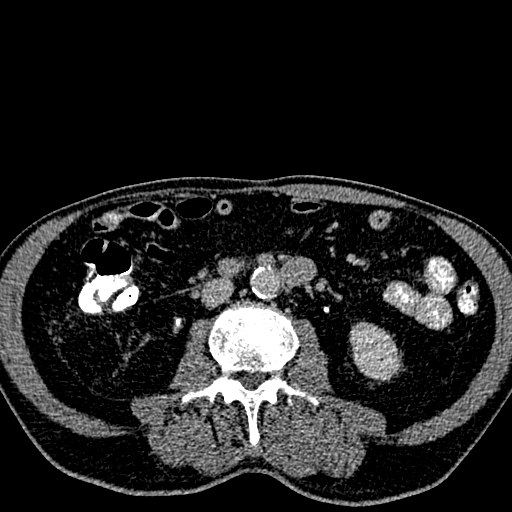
Picture 1: Contrast-enhanced CT (delayed phase), axial slice, soft-tissue window (W 300, L 70).
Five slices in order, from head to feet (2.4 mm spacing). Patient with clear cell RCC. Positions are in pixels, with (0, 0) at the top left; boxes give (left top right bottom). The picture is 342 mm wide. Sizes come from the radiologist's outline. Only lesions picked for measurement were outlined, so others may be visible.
Para-aortic lymph node: 25 × 19 mm; box (281 257 317 284).
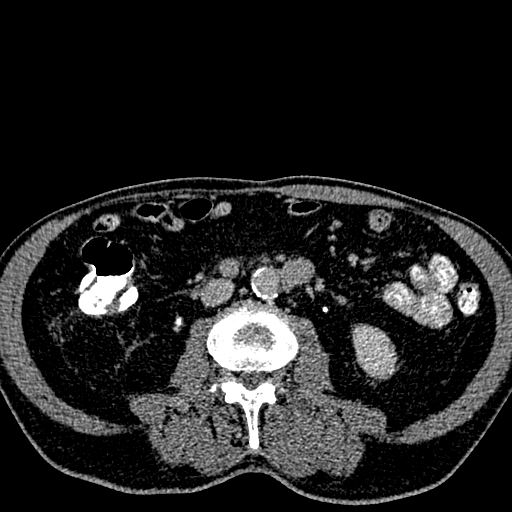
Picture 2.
A para-aortic lymph node is seen (24 × 18 mm); box (281 258 315 284).
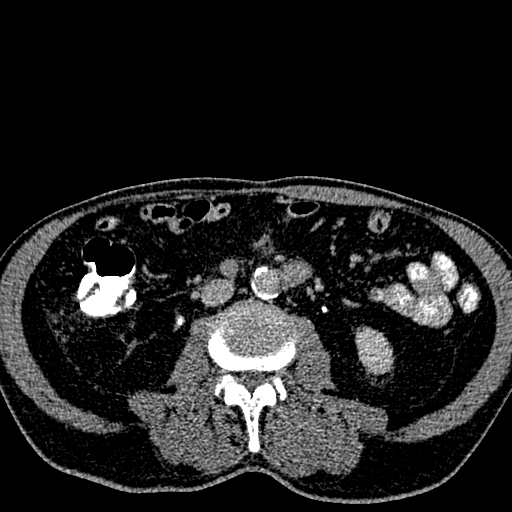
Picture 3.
The picture shows a para-aortic lymph node, 21 × 17 mm; box (281 260 312 285).
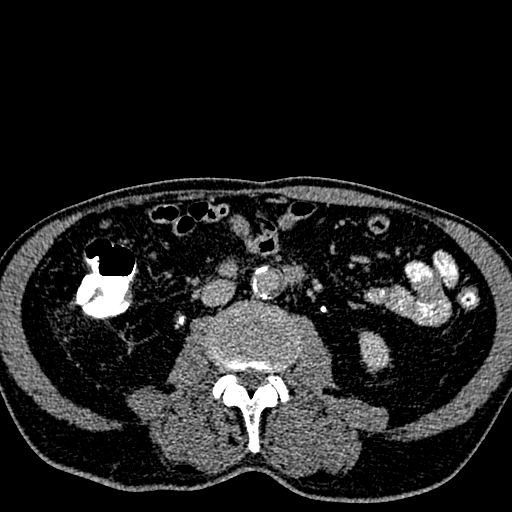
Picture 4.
Para-aortic lymph node: 16 × 13 mm; box (283 265 306 283).
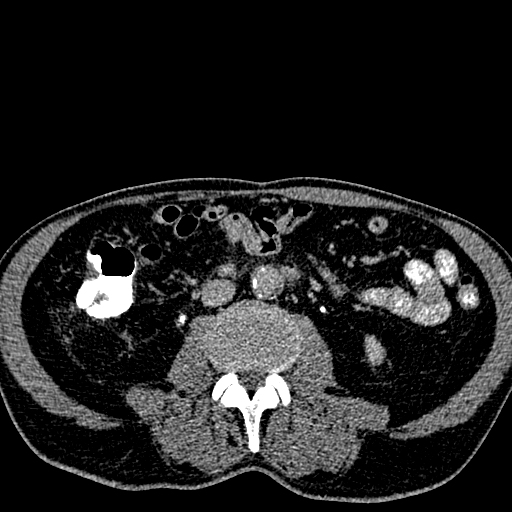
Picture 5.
The outer part of the para-aortic lymph node is seen (12 × 10 mm); box (285 267 302 281).